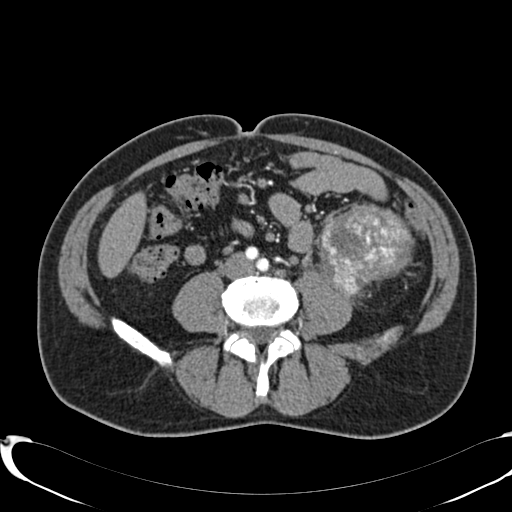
TECHNIQUE: Axial slice of a contrast-enhanced CT (arterial phase), soft-tissue window (W 400, L 40), mean of 3 thin slices.
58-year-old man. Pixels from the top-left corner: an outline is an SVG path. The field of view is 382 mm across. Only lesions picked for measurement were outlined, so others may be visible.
FINDINGS: The region outlined for the tumor in the left kidney is seen (7.3 × 6.5 cm, averaging 70 HU); outline M359 203L397 214L405 221L412 240V253L406 267L361 292L349 294L337 291L327 280L317 249V235L325 217L340 207Z.
IMPRESSION: Tissue diagnosis of the tumor in the left kidney: clear cell RCC.